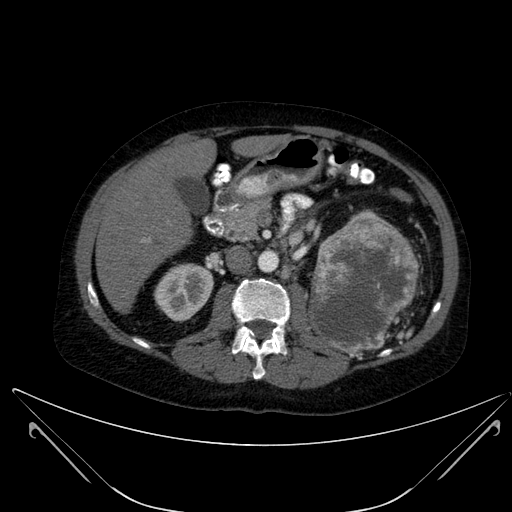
Picture 1: Contrast-enhanced CT, axial slice, soft-tissue window (W 450, L 110), mean of 3 thin slices.
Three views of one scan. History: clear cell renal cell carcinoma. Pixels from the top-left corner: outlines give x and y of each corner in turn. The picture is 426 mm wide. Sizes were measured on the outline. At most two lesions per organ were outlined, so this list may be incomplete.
- Mass in the left kidney: 114 × 86 mm; <outline>376 221 397 230 410 246 417 264 415 289 411 299 391 320 381 347 345 353 326 344 312 329 307 312 312 277 320 245 325 238 353 222</outline>
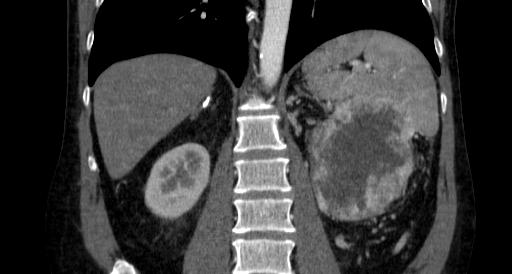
Picture 2: Contrast-enhanced CT, coronal reformat, soft-tissue window.
- Mass in the left kidney: 114 mm in long axis; <outline>357 94 381 95 403 103 411 112 416 127 411 138 413 164 404 190 383 213 356 221 330 219 321 212 310 177 308 146 315 125 334 111 332 103 346 101</outline>
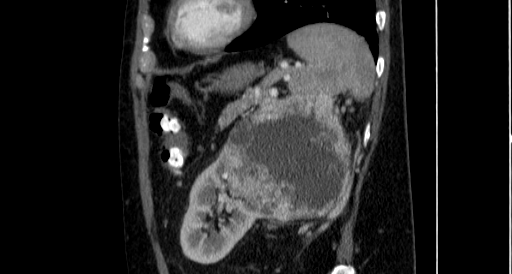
Picture 3: Sagittal reformat of a contrast-enhanced CT, soft-tissue window.
- Mass in the left kidney: 121 × 106 mm; <outline>295 94 334 94 332 96 335 112 351 143 348 182 341 201 319 217 276 221 261 218 247 204 229 194 227 183 221 176 219 155 235 124 256 110 261 100 268 96 283 99</outline>
Whole mass in the left kidney: 114 × 86 × 107 mm (long axis, short axis, height); volume about 550 mL.